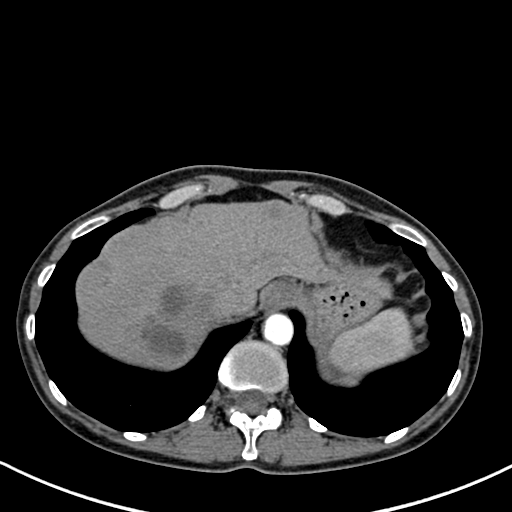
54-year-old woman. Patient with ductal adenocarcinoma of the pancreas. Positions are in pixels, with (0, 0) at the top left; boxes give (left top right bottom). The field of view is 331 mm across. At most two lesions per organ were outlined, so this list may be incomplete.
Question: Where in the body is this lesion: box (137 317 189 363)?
Answer: Mass in the liver (no. 1), 3.7 cm in long axis, averaging 20 HU.
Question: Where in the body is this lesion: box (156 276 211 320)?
Answer: Mass in the liver (no. 2), 3.7 × 2.9 cm, about 35 HU.
Axial slice of a contrast-enhanced CT, soft-tissue window (W 350, L 50).